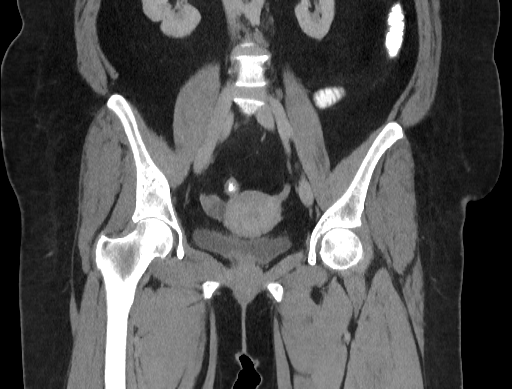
Coronal reformat of a venous-phase CT, soft-tissue window (W 400, L 50).
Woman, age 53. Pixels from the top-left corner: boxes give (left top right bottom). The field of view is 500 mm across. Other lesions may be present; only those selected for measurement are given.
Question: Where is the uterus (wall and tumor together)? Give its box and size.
Answer: Box (221 189 281 239), 6.0 × 4.8 cm.
The tumor in the uterus proved to be endometrioid endometrial carcinoma.